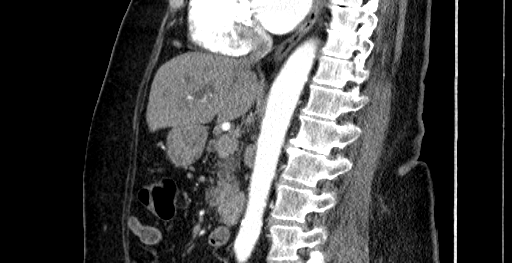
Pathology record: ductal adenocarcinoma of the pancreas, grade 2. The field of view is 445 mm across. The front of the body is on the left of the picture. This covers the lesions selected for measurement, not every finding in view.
A pancreatic head mass is seen (2.2 × 1.7 cm).
Contrast-enhanced CT, sagittal reformat, soft-tissue window.